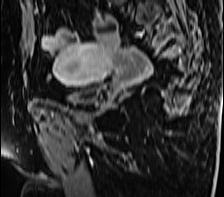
Post-contrast fat-suppressed T1-weighted MRI, sagittal reformat.
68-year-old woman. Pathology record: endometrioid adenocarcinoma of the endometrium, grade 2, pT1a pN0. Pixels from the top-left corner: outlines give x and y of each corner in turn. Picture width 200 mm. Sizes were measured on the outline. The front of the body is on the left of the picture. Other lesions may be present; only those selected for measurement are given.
The uterus (wall and tumor together) is seen (56 × 36 mm); <outline>101 45 108 47 106 52 113 60 108 66 113 70 103 80 86 86 67 86 55 77 52 71 57 56 71 47</outline>.